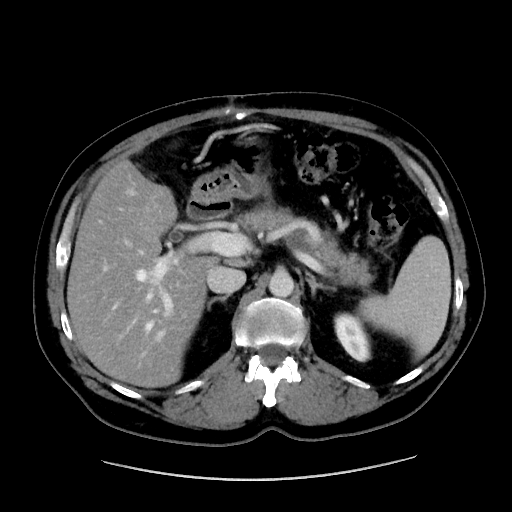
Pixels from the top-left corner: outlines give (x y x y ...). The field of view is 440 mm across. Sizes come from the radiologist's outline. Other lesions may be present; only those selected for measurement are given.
[{"finding": "peripancreatic lymph node", "details": "26 × 8 mm", "outline": "(227 257 251 258 252 262 249 266 244 267 226 265 223 263 223 261)"}]
Contrast-enhanced CT (venous phase), axial slice, soft-tissue window.